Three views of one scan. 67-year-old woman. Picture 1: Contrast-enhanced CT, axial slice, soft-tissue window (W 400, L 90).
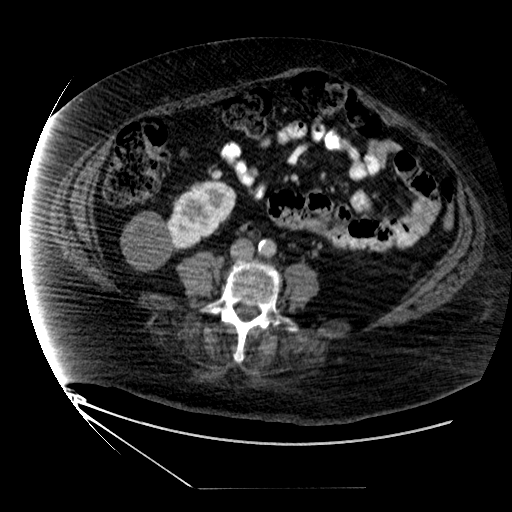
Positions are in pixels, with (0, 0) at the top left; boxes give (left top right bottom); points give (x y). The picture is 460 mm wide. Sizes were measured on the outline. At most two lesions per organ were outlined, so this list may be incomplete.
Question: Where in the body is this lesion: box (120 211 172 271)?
Answer: Right renal mass, 55 × 48 mm, about 60 HU.
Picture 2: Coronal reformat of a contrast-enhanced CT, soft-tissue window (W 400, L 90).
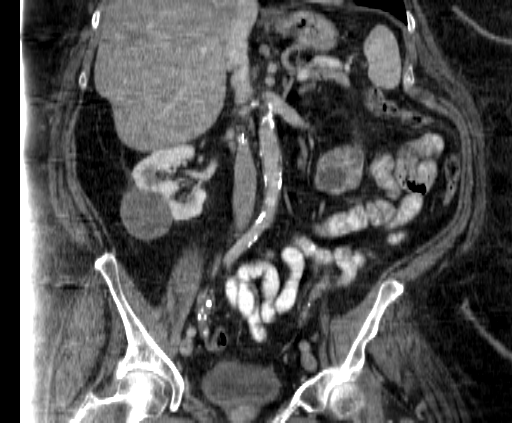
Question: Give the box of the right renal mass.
Answer: Box (120 186 171 241), 54 mm in long axis, averaging 55 HU.
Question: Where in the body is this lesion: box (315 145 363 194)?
Answer: Mass in the left kidney, 52 mm in long axis, mean 65 HU.
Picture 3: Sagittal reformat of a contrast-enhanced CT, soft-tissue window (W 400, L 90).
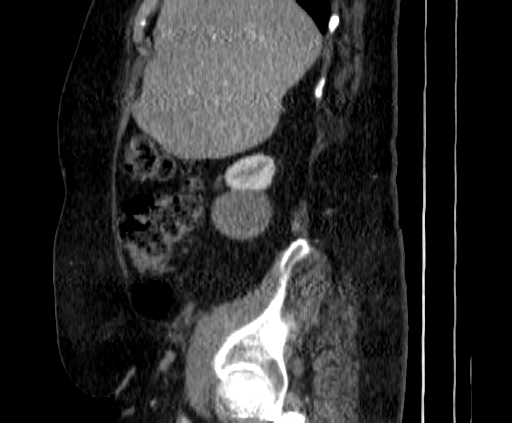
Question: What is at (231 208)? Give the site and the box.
Answer: Right renal mass, 55 × 47 mm, about 60 HU; box (211 189 271 241).
Whole right renal mass: 55 × 48 × 50 mm (long axis, short axis, height); volume about 64 mL.
The mass in the left kidney proved to be clear cell renal cell carcinoma.